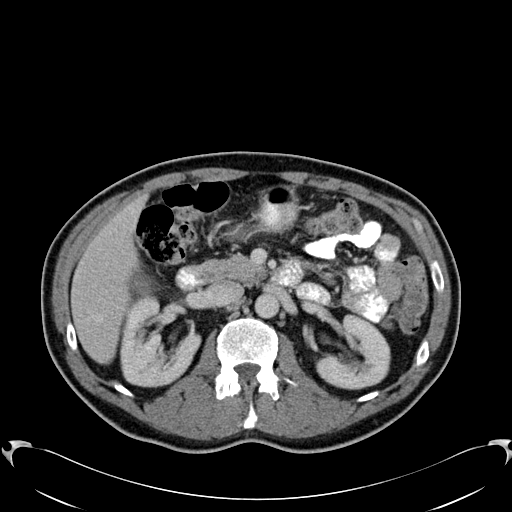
Picture 1: CT, axial slice, soft-tissue window (W 350, L 50).
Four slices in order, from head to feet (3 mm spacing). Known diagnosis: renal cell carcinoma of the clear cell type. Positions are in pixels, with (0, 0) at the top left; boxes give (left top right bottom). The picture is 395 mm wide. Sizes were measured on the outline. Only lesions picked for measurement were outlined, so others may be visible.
FINDINGS: The picture shows the edge of the mass in the right kidney, 20 mm in long axis; box (131 272 155 294).
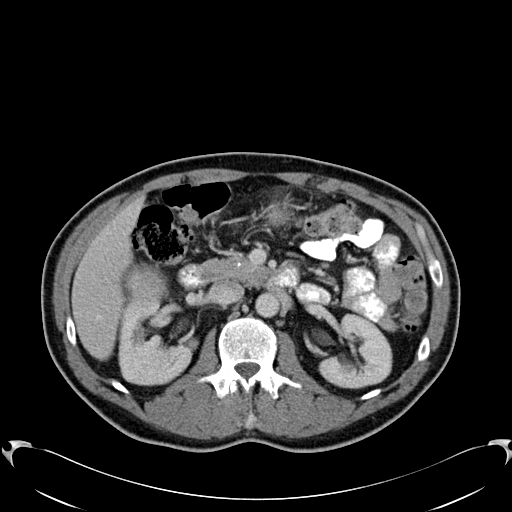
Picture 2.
FINDINGS: Edge of the mass in the right kidney: 33 × 29 mm; box (124 264 164 299).
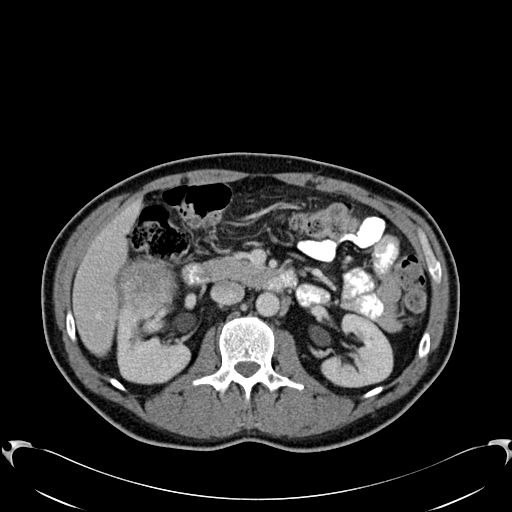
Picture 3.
FINDINGS: The outer part of the mass in the right kidney is seen (47 × 43 mm); box (115 257 173 311).
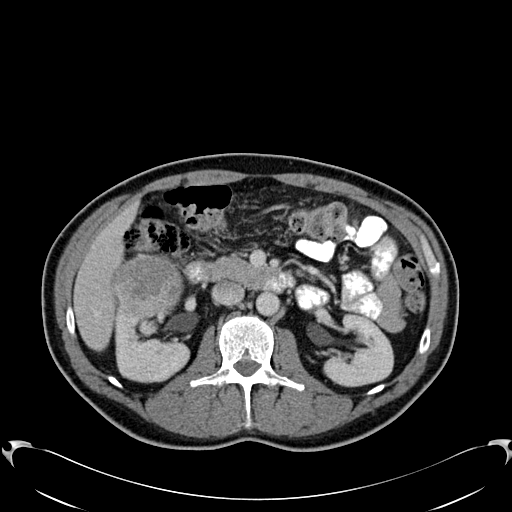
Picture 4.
FINDINGS: Mass in the right kidney: 54 × 49 mm; box (112 253 180 315).